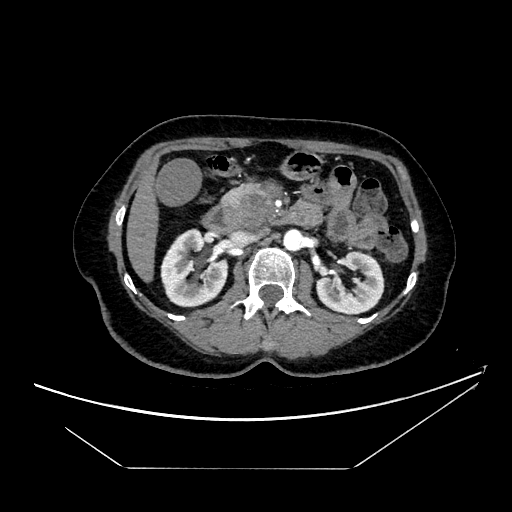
Picture 1: Contrast-enhanced CT (arterial phase), axial slice, soft-tissue window (W 350, L 50).
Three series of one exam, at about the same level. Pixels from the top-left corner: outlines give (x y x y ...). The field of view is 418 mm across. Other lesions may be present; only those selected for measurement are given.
Selected for measurement:
- Mass in the head of the pancreas: 40 × 29 mm, mean 75 HU; outline (252 183 263 188 269 197 267 208 256 216 245 217 222 203 221 199 223 194 242 184)
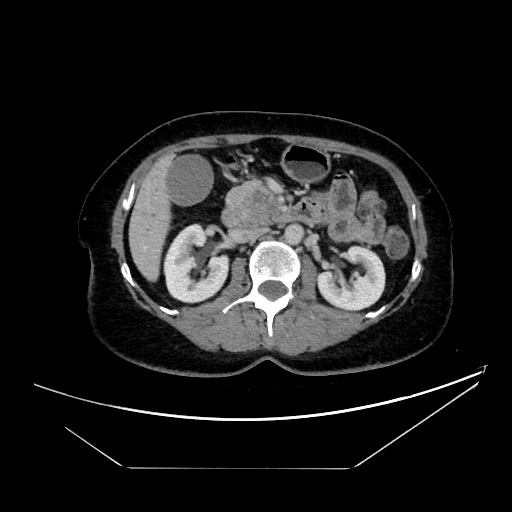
Picture 2: Axial slice of a contrast-enhanced CT (venous phase), soft-tissue window (W 360, L 60).
- Mass in the head of the pancreas: 37 × 27 mm, averaging 85 HU; outline (251 181 258 181 270 194 270 200 268 206 263 211 257 213 248 213 229 206 226 202 226 195 234 187)
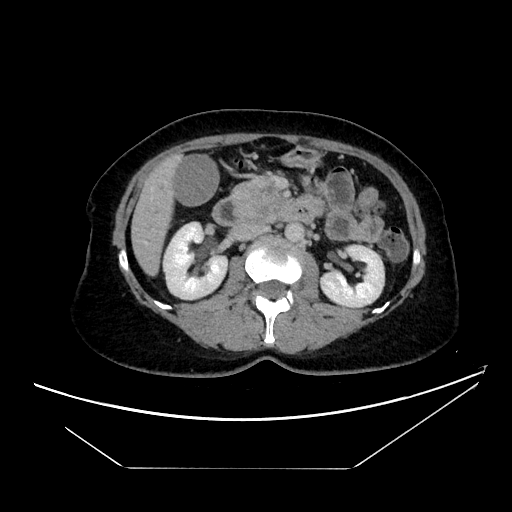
Picture 3: Contrast-enhanced CT (venous phase), axial slice, soft-tissue window (W 350, L 50).
- Mass in the head of the pancreas: 33 × 27 mm, about 75 HU; outline (259 179 264 179 273 183 280 191 283 198 283 206 282 208 279 211 270 213 257 211 251 209 247 204 245 198 246 191 248 187 252 182)
Mean attenuation of the mass in the head of the pancreas: 75 HU on picture 1 (arterial phase), 85 HU on picture 2 (venous phase) and 75 HU on picture 3 (venous phase).
Pathology of the mass in the head of the pancreas: pancreatic ductal adenocarcinoma.